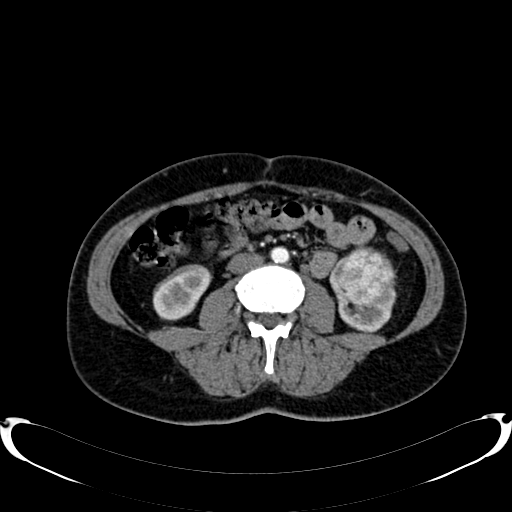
Picture 1: Contrast-enhanced CT, axial slice, soft-tissue window (W 360, L 60), mean of 3 thin slices. 398 mm wide.
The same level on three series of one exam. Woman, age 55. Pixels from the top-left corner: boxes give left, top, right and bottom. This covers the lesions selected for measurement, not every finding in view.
- Tumor in the left kidney: 4.7 cm in long axis, about 125 HU; <box>341 248 392 307</box>
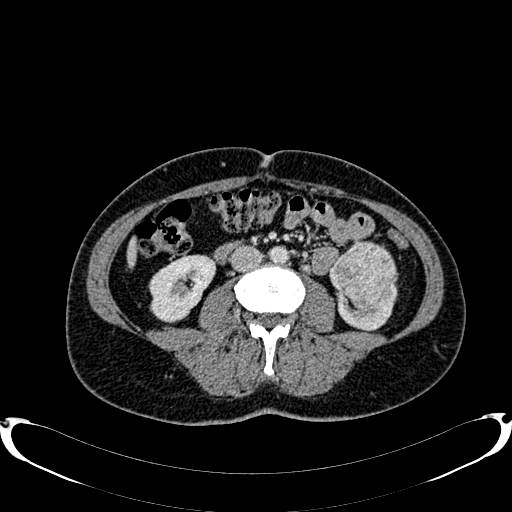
Picture 2: Contrast-enhanced CT (venous phase), axial slice, soft-tissue window (W 350, L 50). 398 mm wide.
- Tumor in the left kidney: 5.2 × 4.5 cm, about 110 HU; <box>335 243 395 308</box>
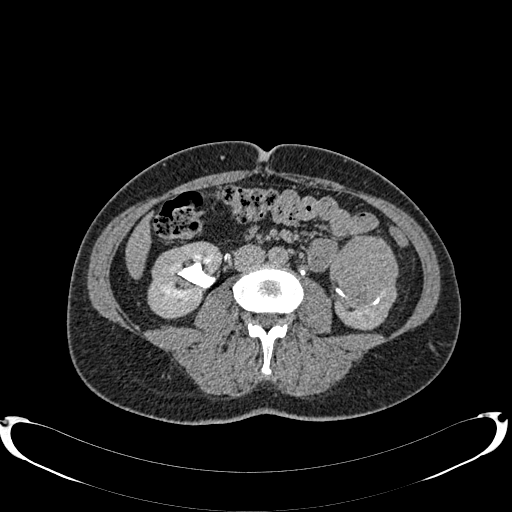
Picture 3: Delayed-phase CT, axial slice, soft-tissue window (W 400, L 40). 401 mm wide.
- Tumor in the left kidney: 5.3 × 4.9 cm, mean 65 HU; <box>335 237 396 303</box>
The tumor in the left kidney measures 125 HU on picture 1, 110 HU on picture 2 (venous phase) and 65 HU on picture 3 (delayed phase).
The tumor in the left kidney proved to be clear cell RCC.